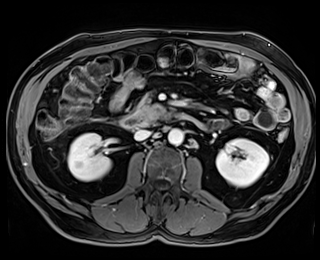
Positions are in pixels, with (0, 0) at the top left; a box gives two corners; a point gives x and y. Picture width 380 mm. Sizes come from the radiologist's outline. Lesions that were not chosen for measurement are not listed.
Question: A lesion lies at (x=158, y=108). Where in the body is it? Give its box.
Answer: Edge of the tumor in the head of the pancreas, 7 mm in long axis; box x1=155 y1=107 x2=160 y2=112.
Post-contrast fat-suppressed T1-weighted MRI, axial slice.